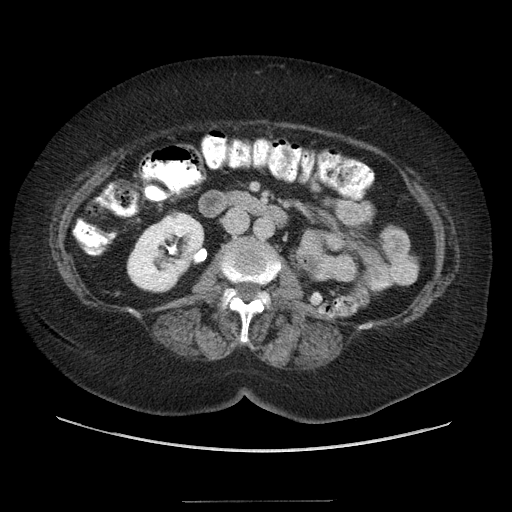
Picture 1: Axial slice of a contrast-enhanced CT, soft-tissue window (W 400, L 40).
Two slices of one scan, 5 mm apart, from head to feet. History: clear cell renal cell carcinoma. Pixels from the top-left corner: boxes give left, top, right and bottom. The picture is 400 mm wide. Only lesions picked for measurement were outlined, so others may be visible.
FINDINGS: The picture shows a lesion in the right kidney (no. 1), 8 mm in long axis; <box>169 209 177 218</box>.
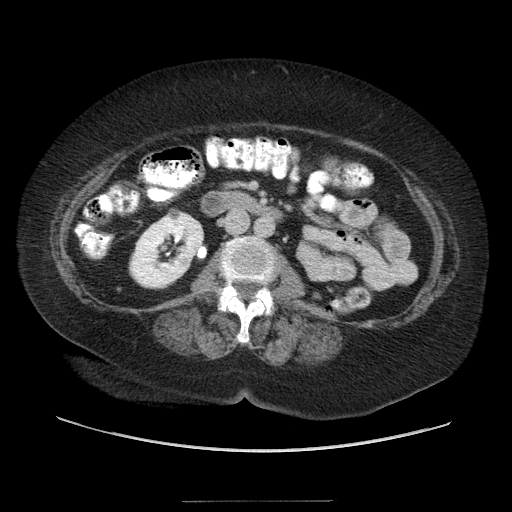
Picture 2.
FINDINGS:
1. A lesion in the right kidney (no. 1) is seen (11 × 10 mm, mean 45 HU); <box>167 207 179 219</box>.
2. Lesion in the right kidney (no. 2): 9 × 7 mm; <box>180 256 188 267</box>.